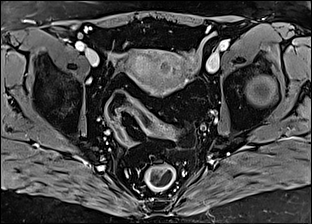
Picture 1: Post-contrast fat-suppressed T1-weighted MRI, axial slice.
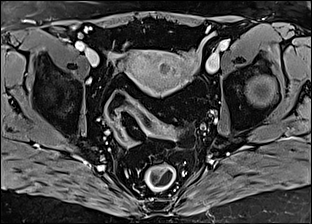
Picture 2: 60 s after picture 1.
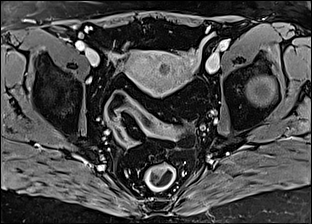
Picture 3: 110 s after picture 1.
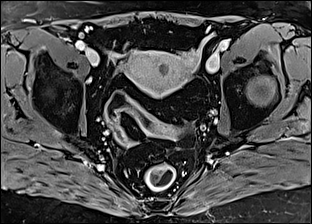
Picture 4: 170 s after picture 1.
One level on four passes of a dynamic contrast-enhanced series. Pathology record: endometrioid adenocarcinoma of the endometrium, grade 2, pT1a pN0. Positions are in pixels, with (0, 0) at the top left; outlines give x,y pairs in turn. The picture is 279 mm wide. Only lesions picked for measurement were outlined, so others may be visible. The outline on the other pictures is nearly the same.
[{"finding": "tumor-bearing uterus", "details": "66 × 42 mm", "outline": "(132,49,158,50,172,53,187,61,192,72,181,88,163,97,153,97,121,71,119,62,122,55)"}]